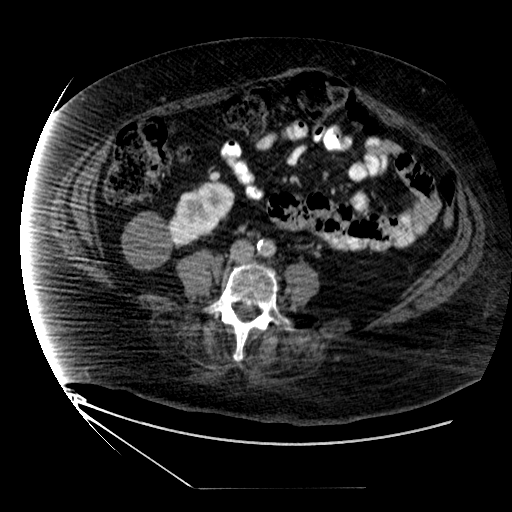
Picture 1: Axial slice of a contrast-enhanced CT, soft-tissue window (W 400, L 90).
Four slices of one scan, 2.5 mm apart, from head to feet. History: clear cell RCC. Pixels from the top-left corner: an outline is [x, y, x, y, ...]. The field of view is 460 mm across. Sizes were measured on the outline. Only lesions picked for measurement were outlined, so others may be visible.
FINDINGS: A right renal mass is seen (53 × 47 mm, averaging 60 HU); outline [142, 212, 152, 212, 165, 221, 172, 246, 165, 263, 143, 270, 127, 261, 121, 238, 126, 224].
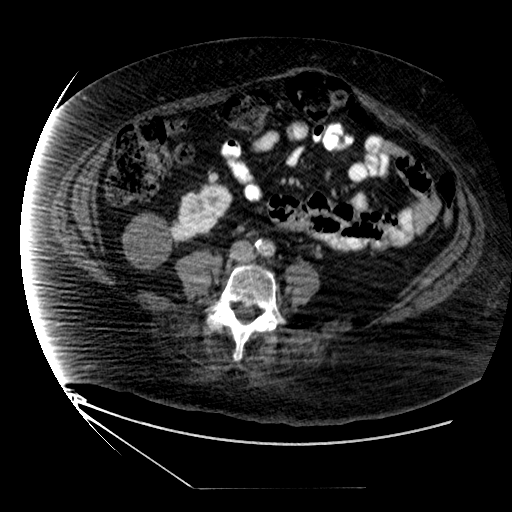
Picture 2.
FINDINGS: A right renal mass is seen (52 mm in long axis, mean 60 HU); outline [144, 213, 153, 213, 161, 216, 165, 221, 171, 238, 171, 249, 166, 259, 160, 265, 149, 269, 133, 266, 127, 259, 122, 244, 122, 237, 127, 225, 135, 216].
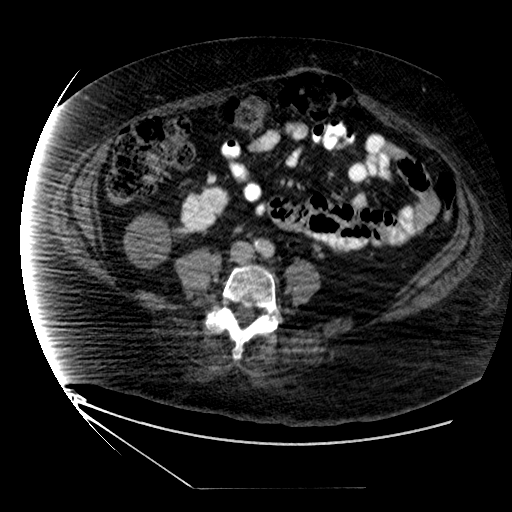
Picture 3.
FINDINGS: The picture shows a right renal mass, 50 × 43 mm, averaging 55 HU; outline [149, 213, 158, 215, 166, 222, 170, 234, 170, 249, 162, 263, 151, 268, 144, 268, 130, 261, 124, 249, 123, 238, 127, 226, 133, 218].
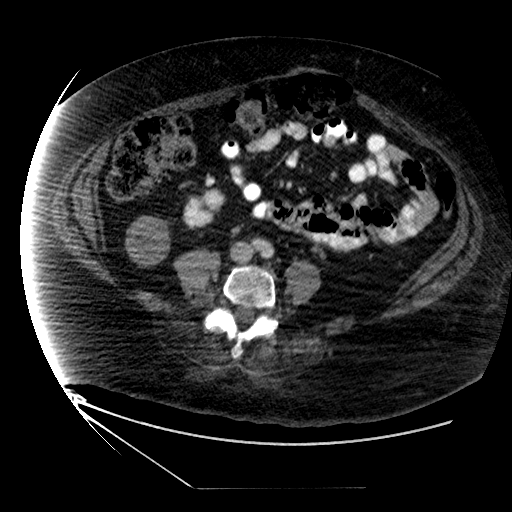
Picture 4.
FINDINGS: Right renal mass: 48 mm in long axis, averaging 60 HU; outline [153, 215, 162, 219, 167, 226, 170, 239, 169, 249, 165, 258, 157, 265, 142, 267, 134, 264, 128, 255, 125, 236, 133, 220, 142, 216].